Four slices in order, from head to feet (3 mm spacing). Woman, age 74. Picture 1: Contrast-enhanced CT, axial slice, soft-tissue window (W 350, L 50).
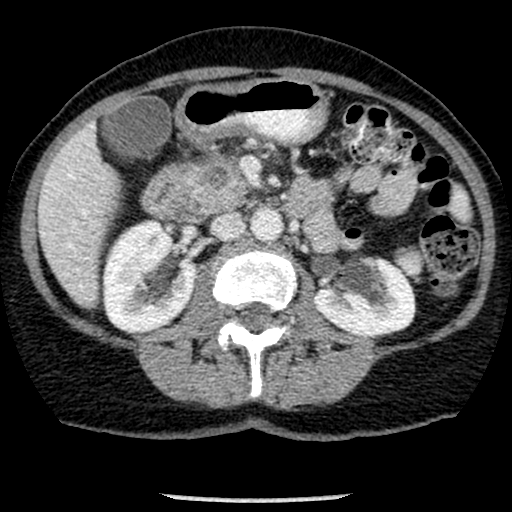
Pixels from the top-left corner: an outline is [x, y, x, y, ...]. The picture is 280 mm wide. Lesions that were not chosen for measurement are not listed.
[{"finding": "mass in the pancreas", "details": "2.4 cm in long axis", "outline": "[220, 154, 229, 158, 233, 164, 234, 177, 231, 185, 226, 189, 221, 191, 207, 190, 199, 186, 194, 181, 193, 176, 193, 165, 195, 160, 202, 155]"}]
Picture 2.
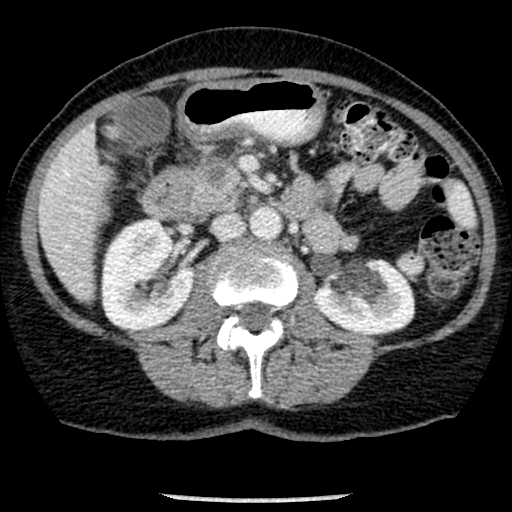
[{"finding": "mass in the pancreas", "details": "1.9 × 1.8 cm", "outline": "[209, 157, 221, 158, 229, 166, 230, 174, 228, 181, 225, 185, 218, 189, 210, 189, 203, 186, 197, 177, 197, 168, 199, 163]"}]
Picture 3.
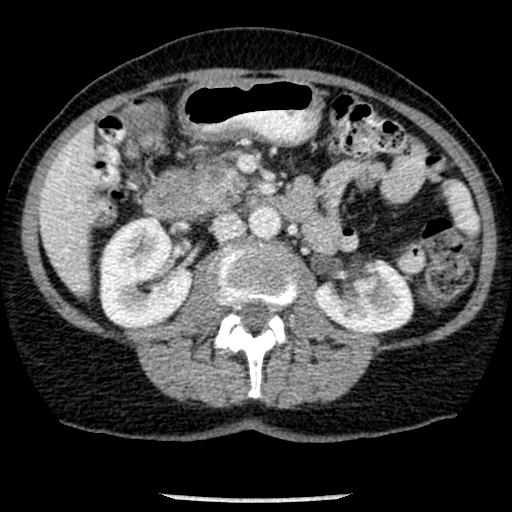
[{"finding": "mass in the pancreas", "details": "1.6 × 1.3 cm", "outline": "[206, 162, 223, 163, 226, 169, 226, 176, 223, 182, 215, 185, 202, 183, 198, 174, 198, 170, 202, 164]"}]
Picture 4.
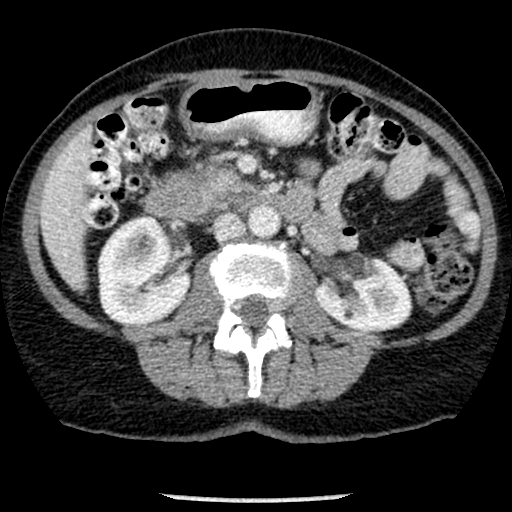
[{"finding": "edge of the mass in the pancreas", "details": "1.1 × 1.0 cm", "outline": "[211, 165, 219, 165, 223, 172, 220, 180, 205, 180, 205, 167]"}]